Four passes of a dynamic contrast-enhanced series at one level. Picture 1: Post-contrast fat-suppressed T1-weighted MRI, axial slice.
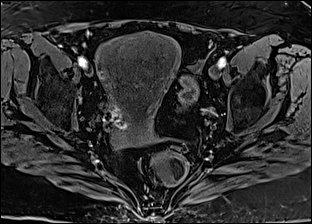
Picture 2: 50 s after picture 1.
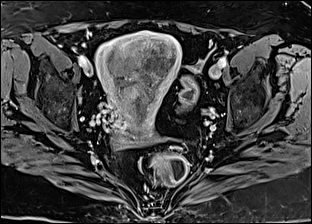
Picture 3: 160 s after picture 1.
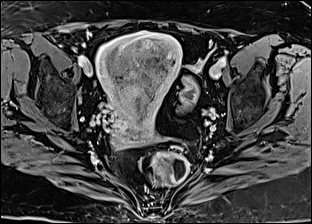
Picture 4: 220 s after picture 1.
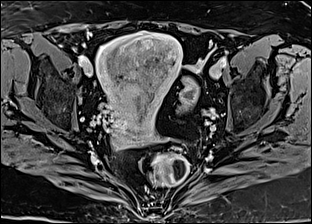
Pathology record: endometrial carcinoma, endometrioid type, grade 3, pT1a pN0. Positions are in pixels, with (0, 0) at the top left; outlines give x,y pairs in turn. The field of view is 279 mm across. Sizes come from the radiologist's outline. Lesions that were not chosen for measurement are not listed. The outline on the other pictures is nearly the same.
- Tumor-bearing uterus: 100 mm in long axis; outline (144,31,166,34,174,37,181,47,180,65,158,106,151,134,143,141,134,141,125,135,122,122,102,86,96,69,96,55,102,44,123,35)
Signal of the tumor-bearing uterus, relative to picture 1: 2.1× on picture 2, 2.3× on picture 3 and 2.3× on picture 4.